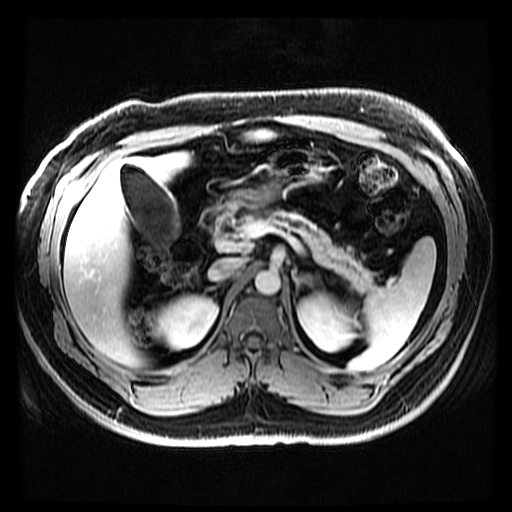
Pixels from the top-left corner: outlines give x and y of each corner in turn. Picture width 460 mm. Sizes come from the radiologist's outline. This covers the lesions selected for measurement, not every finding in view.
- Retroperitoneal lymph node: 35 × 12 mm; <outline>218 239 223 239 253 243 253 248 245 253 220 252 215 249 215 242</outline>
Post-contrast fat-suppressed T1-weighted MRI, axial slice.